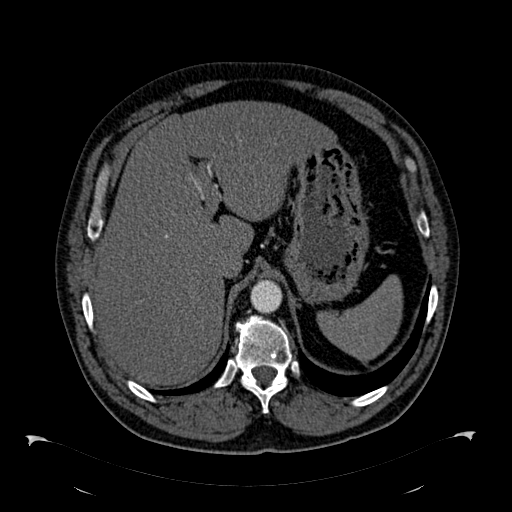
Picture 1: Contrast-enhanced CT, axial slice, soft-tissue window (W 450, L 110), mean of 3 thin slices.
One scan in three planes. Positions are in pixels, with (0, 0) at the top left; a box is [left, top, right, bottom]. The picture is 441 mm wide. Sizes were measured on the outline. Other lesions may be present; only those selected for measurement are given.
The picture shows a lesion in the spine, 1.3 cm in long axis; box [275, 349, 288, 363].
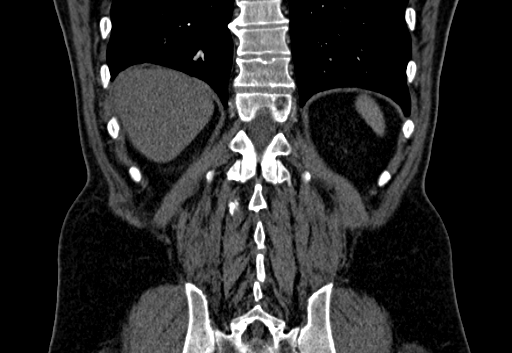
Picture 2: Coronal reformat of a contrast-enhanced CT, soft-tissue window (W 450, L 110).
A lesion in the spine is seen (1.4 cm in long axis); box [275, 96, 288, 109].
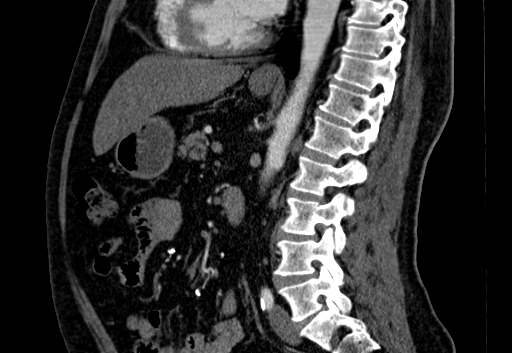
Picture 3: Sagittal reformat of a contrast-enhanced CT, soft-tissue window (W 450, L 110).
The picture shows a lesion in the spine, 1.5 cm in long axis; box [349, 96, 363, 109].
In three dimensions the lesion in the spine is 1.3 × 1.2 cm across and 1.2 cm from top to bottom, with a volume near 0.8 mL.